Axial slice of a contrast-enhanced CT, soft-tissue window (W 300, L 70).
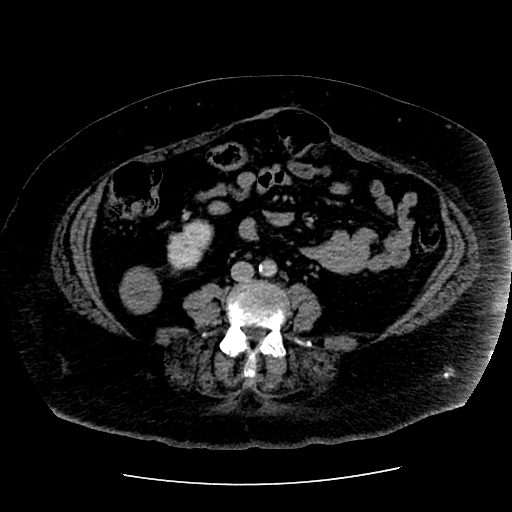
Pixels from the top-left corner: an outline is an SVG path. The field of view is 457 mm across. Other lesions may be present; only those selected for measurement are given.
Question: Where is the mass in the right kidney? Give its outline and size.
Answer: Outline M137 266L150 268L158 281L161 290L160 298L155 307L150 311L140 314L125 308L119 292L120 281L124 272Z, 4.3 × 3.8 cm, about 40 HU.